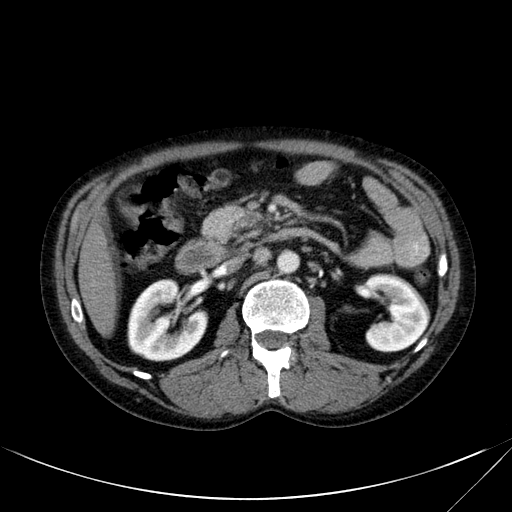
Contrast-enhanced CT, axial slice, soft-tissue window (W 350, L 50).
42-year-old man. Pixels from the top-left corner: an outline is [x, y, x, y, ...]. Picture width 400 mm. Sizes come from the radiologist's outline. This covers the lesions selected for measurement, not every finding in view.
The picture shows a retroperitoneal lymph node, 13 mm in short axis, mean 70 HU; outline [262, 246, 271, 249, 271, 255, 266, 265, 258, 269, 251, 267, 250, 262, 254, 256, 256, 250].